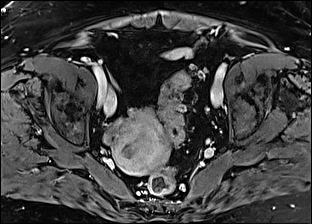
Picture 1: Axial slice of a post-contrast fat-suppressed T1-weighted MRI.
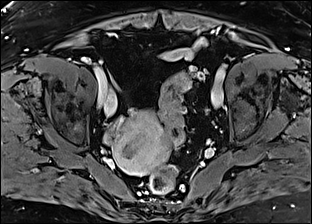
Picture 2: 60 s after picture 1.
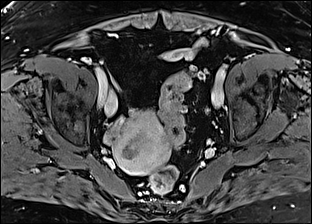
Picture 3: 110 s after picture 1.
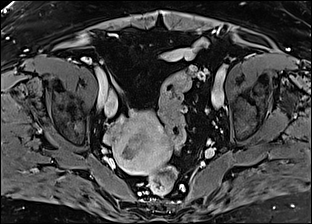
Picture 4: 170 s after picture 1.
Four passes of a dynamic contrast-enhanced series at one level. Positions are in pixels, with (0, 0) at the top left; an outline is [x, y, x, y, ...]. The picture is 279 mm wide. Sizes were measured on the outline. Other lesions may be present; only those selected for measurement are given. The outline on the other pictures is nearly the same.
- Tumor-bearing uterus: 60 × 51 mm; outline [131, 110, 152, 110, 165, 131, 170, 156, 160, 169, 150, 174, 138, 175, 119, 167, 114, 158, 114, 141]
The tumor in the uterus proved to be endometrioid endometrial carcinoma.